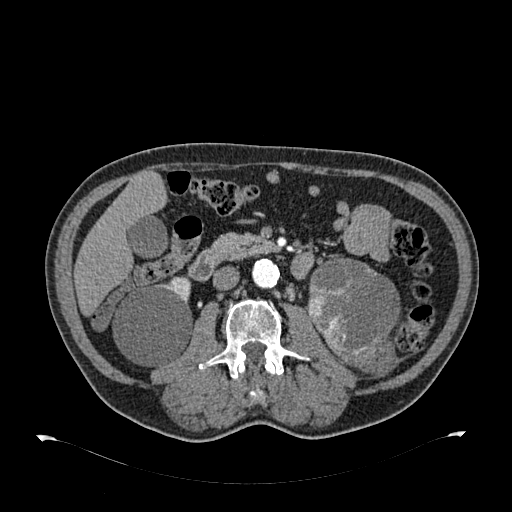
Picture 1: Axial slice of a contrast-enhanced CT (arterial phase), soft-tissue window (W 400, L 40).
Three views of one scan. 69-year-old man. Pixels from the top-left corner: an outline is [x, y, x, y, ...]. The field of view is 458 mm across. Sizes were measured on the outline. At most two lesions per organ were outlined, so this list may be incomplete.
Tumor in the left kidney: 10.9 × 7.9 cm, about 30 HU; outline [338, 258, 356, 260, 389, 279, 396, 288, 399, 308, 397, 318, 388, 333, 391, 358, 381, 369, 368, 371, 352, 366, 330, 348, 310, 316, 308, 304, 311, 279, 316, 268, 327, 261].
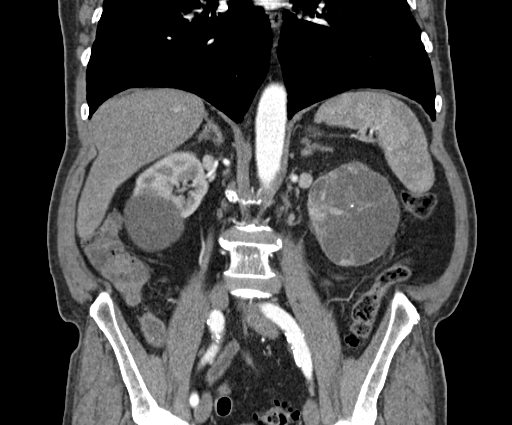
Picture 2: Contrast-enhanced CT (arterial phase), coronal reformat, soft-tissue window (W 400, L 40).
The picture shows a tumor in the left kidney, 9.3 × 8.1 cm, mean 25 HU; outline [347, 163, 357, 164, 381, 174, 392, 190, 399, 208, 398, 222, 391, 242, 383, 253, 361, 265, 339, 265, 330, 261, 318, 241, 308, 213, 309, 191, 314, 181].
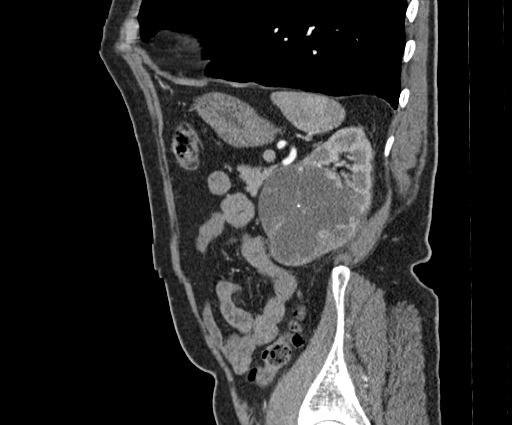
Picture 3: Sagittal reformat of an arterial-phase CT, soft-tissue window (W 400, L 40).
A tumor in the left kidney is seen (9.8 × 9.4 cm, averaging 25 HU); outline [295, 163, 319, 166, 337, 173, 342, 185, 351, 191, 353, 197, 365, 210, 366, 216, 363, 220, 364, 223, 359, 225, 363, 230, 355, 234, 356, 235, 341, 246, 303, 265, 287, 265, 276, 261, 269, 250, 268, 236, 258, 211, 258, 200, 270, 172].
Over the whole scan the tumor in the left kidney measures 10.9 × 7.9 cm across and 9.2 cm from top to bottom, about 350 mL.
The tumor in the left kidney proved to be renal cell carcinoma of the clear cell type.